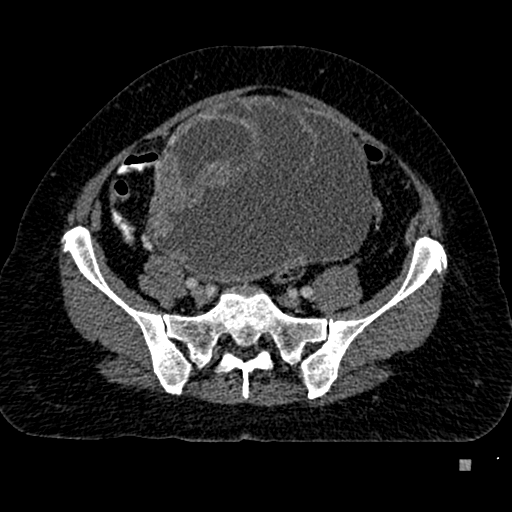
Venous-phase CT, axial slice, soft-tissue window (W 450, L 110).
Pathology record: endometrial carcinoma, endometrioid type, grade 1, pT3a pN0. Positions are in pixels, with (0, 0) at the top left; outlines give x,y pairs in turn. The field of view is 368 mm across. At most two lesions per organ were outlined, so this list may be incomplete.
[{"finding": "uterus (wall and tumor together)", "details": "163 × 129 mm", "outline": "(252,95,278,97,305,105,327,115,344,126,362,154,372,192,372,211,368,229,359,247,350,256,335,260,290,264,254,279,218,281,192,272,169,256,156,244,150,230,149,214,158,158,174,131,187,119,211,105,236,97)"}]